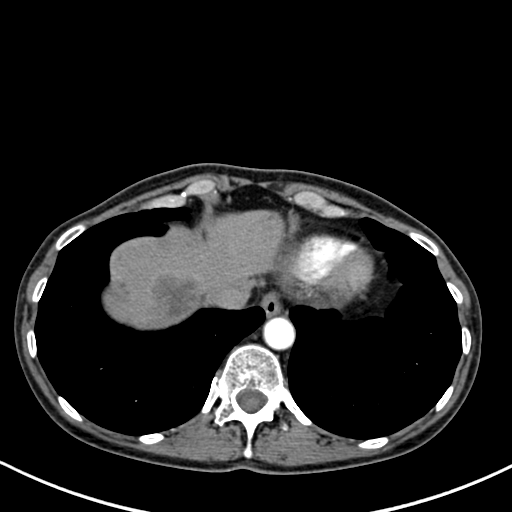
Picture 1: Contrast-enhanced CT, axial slice, soft-tissue window (W 350, L 50).
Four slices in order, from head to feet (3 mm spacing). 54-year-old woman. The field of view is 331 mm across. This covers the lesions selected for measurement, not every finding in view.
The picture shows a hepatic mass (no. 1), 3.3 cm in long axis.
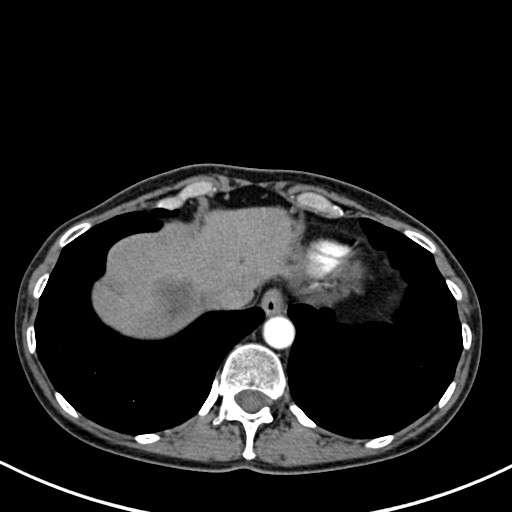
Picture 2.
A hepatic mass (no. 1) is seen (3.6 × 3.2 cm).
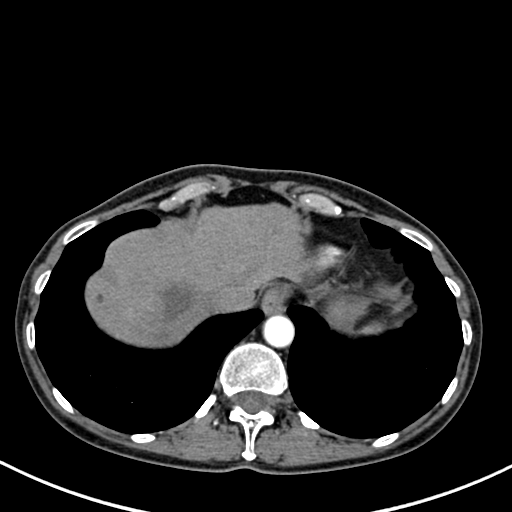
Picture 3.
Outer part of the hepatic mass (no. 2): 1.7 cm in long axis. A hepatic mass (no. 1) is seen (3.7 × 3.1 cm).
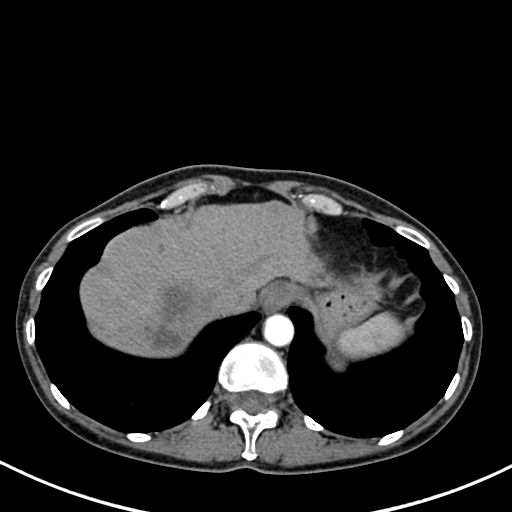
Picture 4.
A hepatic mass (no. 2) is seen (2.5 × 2.1 cm). The picture shows a hepatic mass (no. 1), 3.7 cm in long axis.